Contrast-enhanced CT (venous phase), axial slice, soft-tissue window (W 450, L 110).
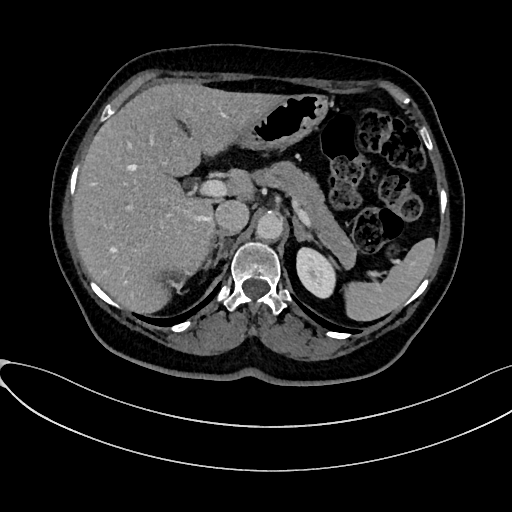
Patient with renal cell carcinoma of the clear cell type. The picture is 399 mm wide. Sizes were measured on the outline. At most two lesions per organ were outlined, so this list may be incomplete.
Selected for measurement:
- Left adrenal lesion: 8 mm in long axis